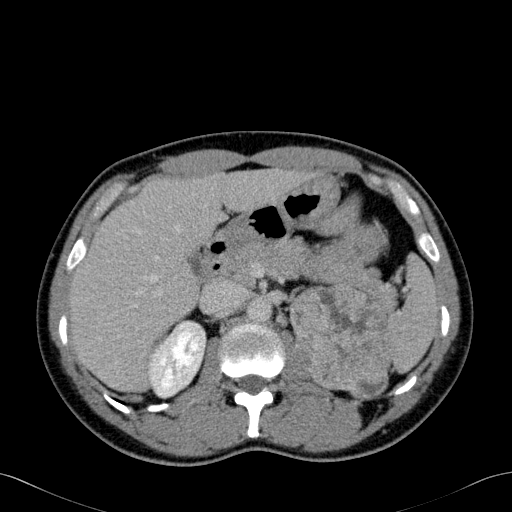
Picture 1: CT, axial slice, soft-tissue window (W 360, L 60). 351 mm wide.
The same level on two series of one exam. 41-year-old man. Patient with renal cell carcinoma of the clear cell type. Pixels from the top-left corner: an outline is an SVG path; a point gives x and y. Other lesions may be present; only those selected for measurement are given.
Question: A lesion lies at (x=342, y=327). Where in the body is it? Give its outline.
Answer: Mass in the left kidney, 8.8 × 6.7 cm, mean 75 HU; outline M346 285L367 296L384 312L390 362L387 372V386L381 393L371 398H361L349 391L327 388L318 384L296 360L293 352L296 340L290 310L293 301L304 290L313 286Z.
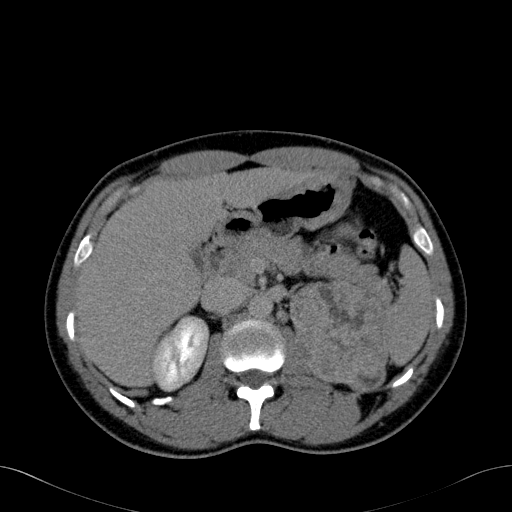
Picture 2: Axial slice of a delayed-phase CT, soft-tissue window (W 400, L 90). 361 mm wide.
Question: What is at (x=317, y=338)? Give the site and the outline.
Answer: Mass in the left kidney, 8.8 cm in long axis, about 70 HU; outline M341 281L362 288L378 300L384 315L387 342L385 374L378 386L363 392L355 391L343 383L330 382L317 376L299 356L290 308L293 296L302 287L313 282Z.
The mass in the left kidney measures 75 HU on picture 1 and 70 HU on picture 2 (delayed phase).